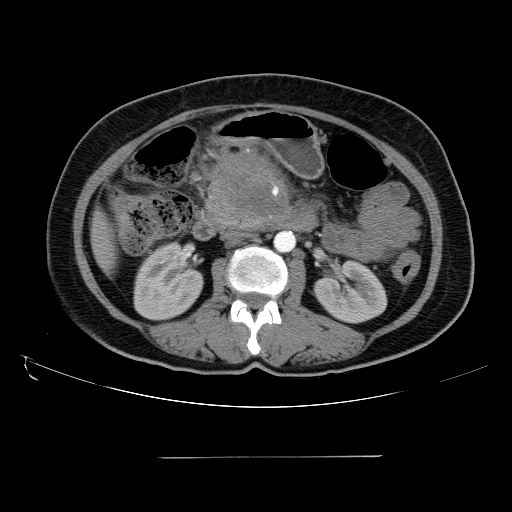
Picture 1: Axial slice of a contrast-enhanced CT, soft-tissue window (W 350, L 50).
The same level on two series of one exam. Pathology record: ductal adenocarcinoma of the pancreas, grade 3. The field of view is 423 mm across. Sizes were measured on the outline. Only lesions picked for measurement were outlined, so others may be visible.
A pancreatic head mass is seen (7.2 cm in long axis, about 55 HU).
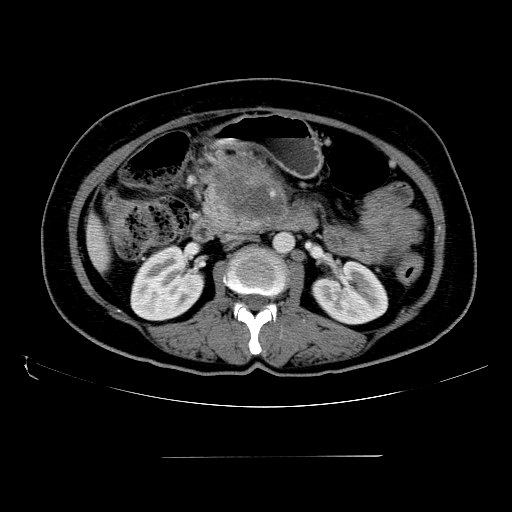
Picture 2: Axial slice of a contrast-enhanced CT, soft-tissue window (W 300, L 70), mean of 3 thin slices.
A pancreatic head mass is seen (7.9 × 6.6 cm, about 65 HU).
Mean attenuation of the pancreatic head mass: 55 HU on picture 1 and 65 HU on picture 2.